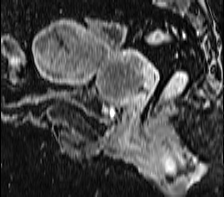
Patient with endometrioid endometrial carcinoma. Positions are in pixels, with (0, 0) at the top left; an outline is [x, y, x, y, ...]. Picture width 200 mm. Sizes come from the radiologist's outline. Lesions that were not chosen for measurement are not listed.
- Tumor-bearing uterus: 119 × 61 mm; outline [58, 18, 73, 18, 89, 31, 105, 36, 114, 45, 113, 48, 139, 51, 154, 65, 160, 79, 140, 115, 122, 115, 125, 110, 115, 101, 102, 99, 95, 84, 95, 73, 87, 84, 57, 84, 42, 77, 32, 52, 34, 36]
Post-contrast fat-suppressed T1-weighted MRI, sagittal reformat.